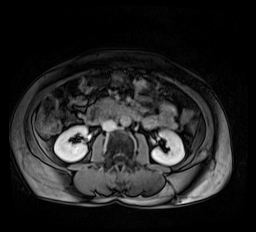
Post-contrast fat-suppressed T1-weighted MRI, axial slice.
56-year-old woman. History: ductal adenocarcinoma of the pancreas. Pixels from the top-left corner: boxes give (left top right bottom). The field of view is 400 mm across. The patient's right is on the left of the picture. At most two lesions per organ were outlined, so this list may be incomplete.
- Edge of the mass in the pancreas: 28 × 25 mm; box (102 98 118 114)